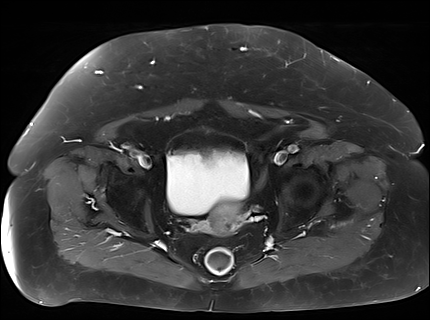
Picture 1: Post-contrast fat-suppressed T1-weighted MRI, axial slice.
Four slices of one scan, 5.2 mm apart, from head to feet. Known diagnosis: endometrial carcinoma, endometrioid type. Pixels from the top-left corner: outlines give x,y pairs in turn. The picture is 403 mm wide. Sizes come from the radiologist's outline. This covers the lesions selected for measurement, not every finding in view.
The picture shows the tumor-bearing uterus, 3.6 × 2.5 cm; outline (226,199,234,199,241,206,237,217,229,230,221,234,214,231,209,224,208,219,210,210,220,201).
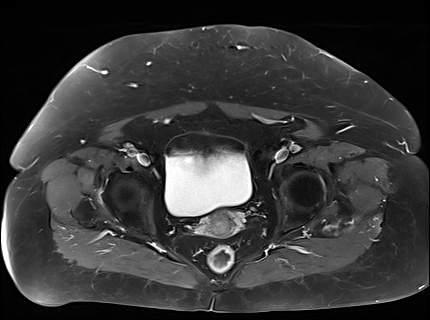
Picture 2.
Outer part of the uterus: 2.4 cm in long axis; outline (223,212,229,216,231,222,231,231,228,235,217,236,210,232,209,223,214,214).
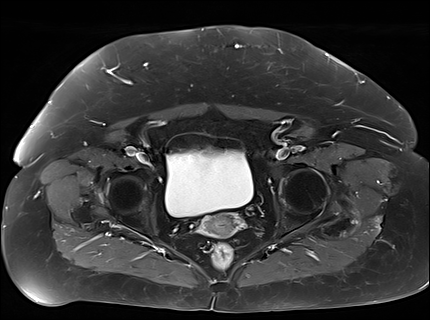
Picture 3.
Outer part of the uterus: 2.4 × 2.1 cm; outline (220,213,231,215,232,223,229,232,224,234,215,234,210,231,209,223,212,216).
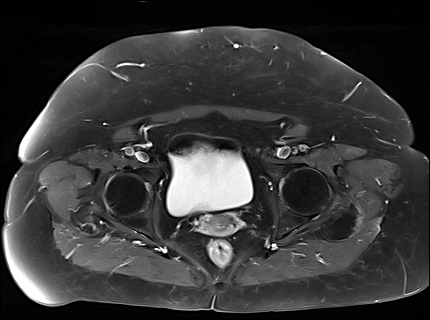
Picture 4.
Outer part of the uterus: 2.0 cm in long axis; outline (221,215,226,216,228,221,227,228,225,231,221,233,216,233,210,230,209,225,210,221,214,217).